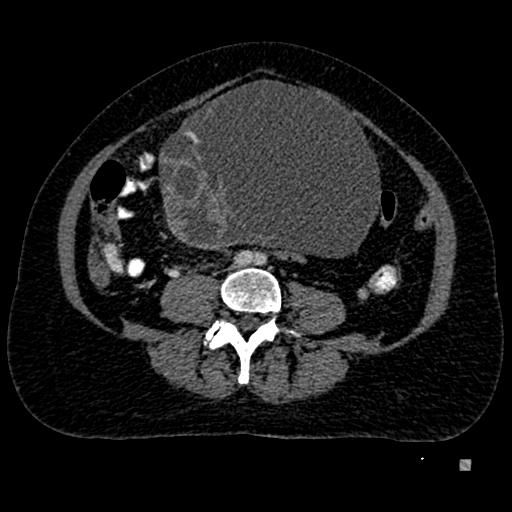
Picture 1: Axial slice of a venous-phase CT, soft-tissue window (W 450, L 110).
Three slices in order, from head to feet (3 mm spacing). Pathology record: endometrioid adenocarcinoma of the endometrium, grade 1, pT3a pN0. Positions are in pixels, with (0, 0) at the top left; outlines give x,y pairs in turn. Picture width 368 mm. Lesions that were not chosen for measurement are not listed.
- Uterus with the tumor inside it: 163 mm in long axis, mean 20 HU; outline (266,80,301,87,322,94,346,109,360,128,377,163,378,207,360,247,345,257,331,259,244,243,213,249,198,247,178,239,169,227,162,203,158,172,159,154,163,144,188,115,227,90,248,82)
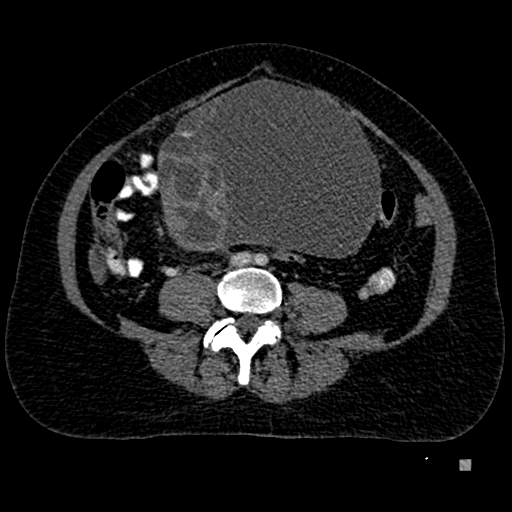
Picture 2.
- Uterus with the tumor inside it: 163 mm in long axis, mean 20 HU; outline (255,81,273,81,305,88,333,102,354,119,363,133,378,168,377,212,362,245,346,257,328,257,259,246,195,251,173,240,163,221,158,157,165,141,192,110,238,86)
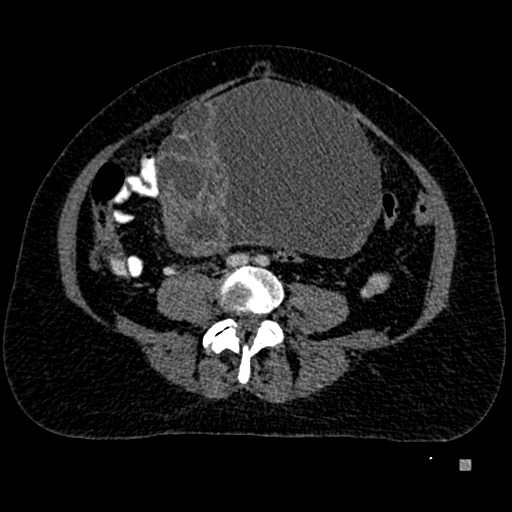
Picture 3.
- Uterus with the tumor inside it: 163 × 129 mm, mean 25 HU; outline (253,81,274,81,306,88,332,101,348,114,365,137,379,172,380,193,377,214,362,247,352,255,344,258,314,255,293,249,250,246,203,255,192,255,180,251,167,242,160,224,157,162,164,141,189,111,204,101)